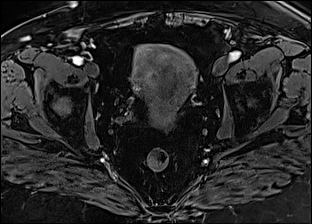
Picture 1: Axial slice of a post-contrast fat-suppressed T1-weighted MRI.
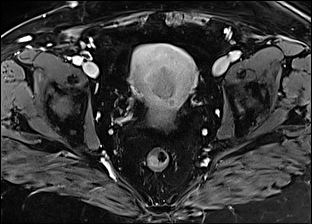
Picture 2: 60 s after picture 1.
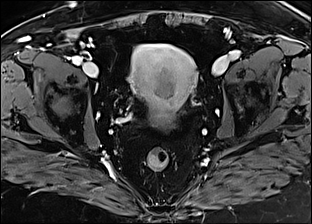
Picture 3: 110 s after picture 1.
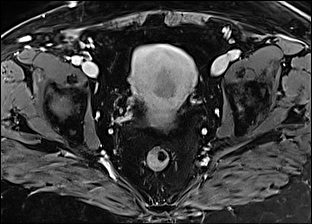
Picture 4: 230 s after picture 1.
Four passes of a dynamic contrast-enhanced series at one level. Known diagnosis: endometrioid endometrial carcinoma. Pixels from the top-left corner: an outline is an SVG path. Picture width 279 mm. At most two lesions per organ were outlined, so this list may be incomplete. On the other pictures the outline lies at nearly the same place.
- Tumor-bearing uterus: 68 mm in long axis; outline M170 45L185 52L193 62L195 78L178 107L168 116L160 117L151 112L131 79L133 54L141 46Z
Signal of the tumor-bearing uterus, relative to picture 1: 2.0× on picture 2, 2.0× on picture 3 and 2.1× on picture 4.